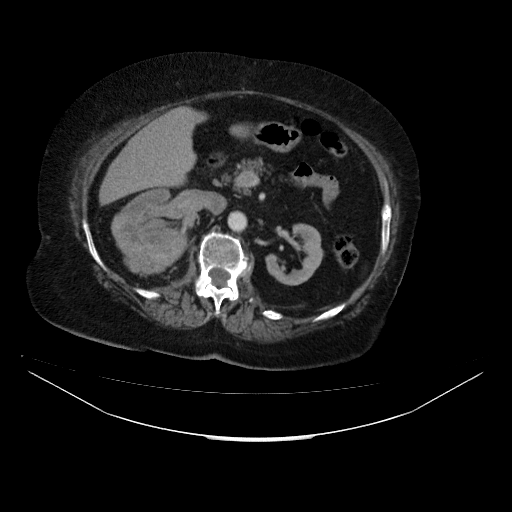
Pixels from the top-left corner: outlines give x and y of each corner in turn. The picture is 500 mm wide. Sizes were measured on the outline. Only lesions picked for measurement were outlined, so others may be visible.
The region outlined for the tumor in the right kidney is seen (7.8 × 6.5 cm, averaging 40 HU); <outline>147 194 158 196 160 202 159 209 151 218 152 225 158 228 174 228 184 238 180 255 167 267 155 273 138 272 127 267 111 228 112 219 131 201</outline>. The picture shows a venous tumor thrombus, 5.7 cm in long axis, about 50 HU; <outline>196 189 214 192 220 197 220 205 217 209 213 210 202 206 196 212 192 222 189 223 184 222 181 217 174 219 169 218 164 213 166 206 173 201 179 192 185 190</outline>.
Pathology of the tumor in the right kidney: clear cell RCC.
Axial slice of a contrast-enhanced CT, soft-tissue window (W 400, L 50).